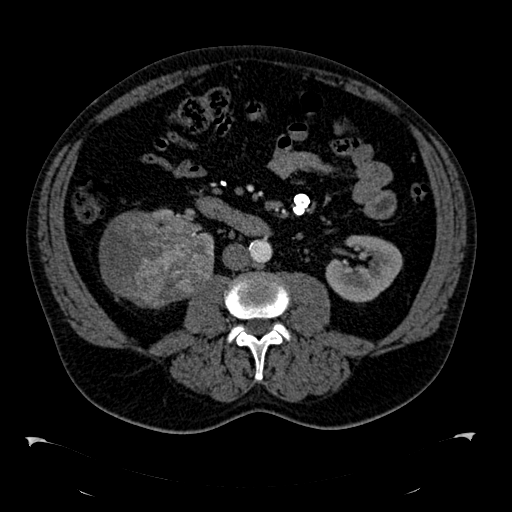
Axial slice of a contrast-enhanced CT, soft-tissue window (W 450, L 110), mean of 3 thin slices.
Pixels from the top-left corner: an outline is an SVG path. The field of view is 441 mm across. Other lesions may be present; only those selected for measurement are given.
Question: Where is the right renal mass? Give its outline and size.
Answer: Outline M131 212L160 217L177 231L195 236L206 245L211 256L210 275L196 291L160 306L148 307L125 298L108 286L102 271L100 247L106 230L114 220Z, 9.9 × 7.7 cm, about 55 HU.
The right renal mass proved to be renal cell carcinoma of the clear cell type.